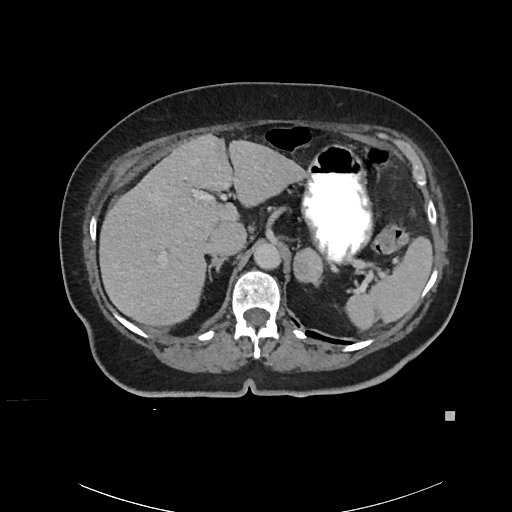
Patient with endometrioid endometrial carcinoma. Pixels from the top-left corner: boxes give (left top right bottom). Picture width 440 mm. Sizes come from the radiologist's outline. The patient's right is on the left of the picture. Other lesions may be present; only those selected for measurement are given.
FINDINGS: The picture shows a mass in the left adrenal gland, 31 × 26 mm, averaging 85 HU; box (293 247 322 282).
Axial slice of a contrast-enhanced CT (venous phase), soft-tissue window (W 400, L 50), mean of 3 thin slices.